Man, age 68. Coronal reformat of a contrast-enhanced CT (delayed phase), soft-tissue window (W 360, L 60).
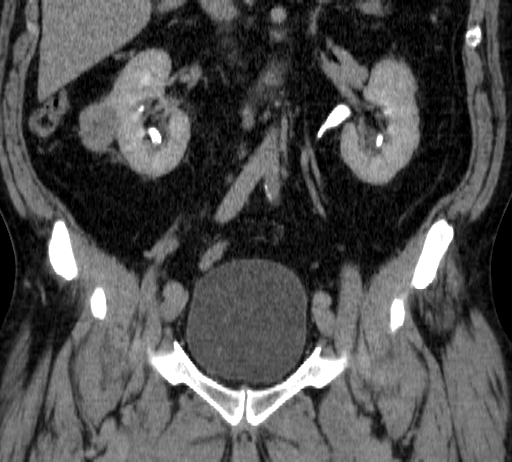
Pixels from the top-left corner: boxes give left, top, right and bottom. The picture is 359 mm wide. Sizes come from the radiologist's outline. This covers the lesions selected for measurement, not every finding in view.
- Tumor in the right kidney: 37 mm in long axis; <box>79 103 123 153</box>
The tumor in the right kidney proved to be renal cell carcinoma of the clear cell type.